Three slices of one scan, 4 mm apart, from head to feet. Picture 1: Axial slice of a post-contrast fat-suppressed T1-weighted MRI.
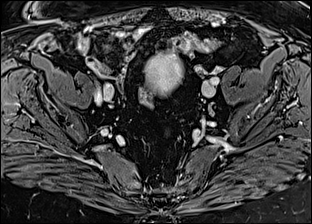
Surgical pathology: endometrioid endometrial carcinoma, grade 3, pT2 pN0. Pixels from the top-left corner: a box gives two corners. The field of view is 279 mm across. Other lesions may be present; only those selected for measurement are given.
- Uterus: 4.0 × 3.5 cm; box x1=144 y1=52 x2=183 y2=95
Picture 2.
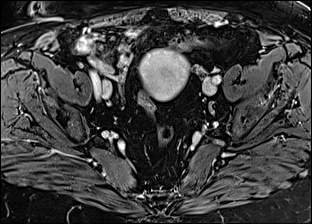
- Uterus with the tumor inside it: 4.7 × 4.6 cm; box x1=139 y1=49 x2=189 y2=100
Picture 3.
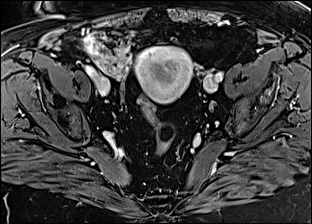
- Uterus with the tumor inside it: 5.3 cm in long axis; box x1=135 y1=46 x2=192 y2=104